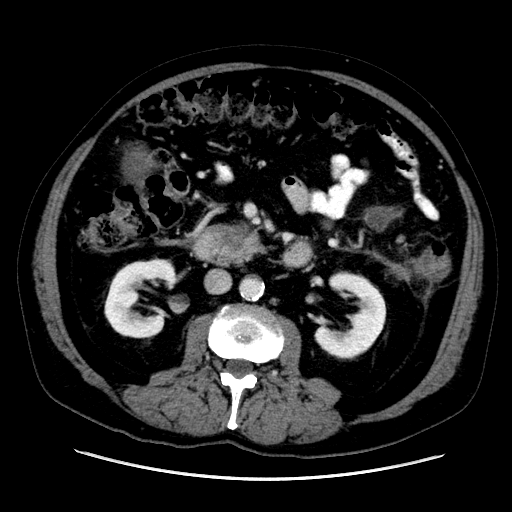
Axial slice of a CT, soft-tissue window (W 300, L 70).
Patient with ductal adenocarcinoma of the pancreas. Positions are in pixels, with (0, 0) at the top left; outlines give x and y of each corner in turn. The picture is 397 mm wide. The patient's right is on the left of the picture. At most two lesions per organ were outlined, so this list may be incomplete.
Measured lesion: A tumor in the head of the pancreas is seen (27 × 20 mm); <outline>244 224 250 229 250 234 244 239 242 245 236 248 227 245 219 238 217 232 217 226 221 225</outline>.